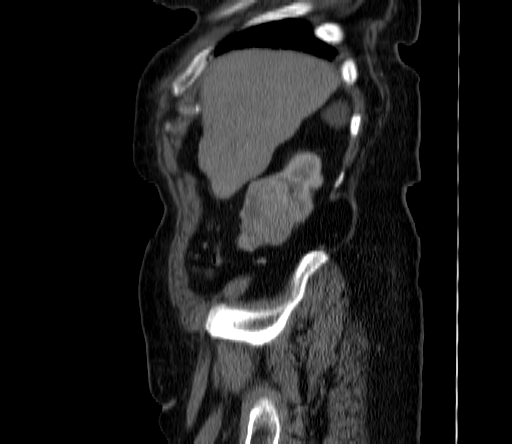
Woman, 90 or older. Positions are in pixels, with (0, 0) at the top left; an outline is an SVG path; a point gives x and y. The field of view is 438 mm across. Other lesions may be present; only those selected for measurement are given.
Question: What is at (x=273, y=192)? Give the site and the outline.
Answer: Mass in the right kidney, 72 × 47 mm; outline M282 176L298 208L292 217L289 235L281 244H262L254 250H242L237 247L236 238L243 227L240 212L249 185L258 178Z.
The mass in the right kidney proved to be renal cell carcinoma of the clear cell type.
Contrast-enhanced CT, sagittal reformat, soft-tissue window (W 450, L 110).